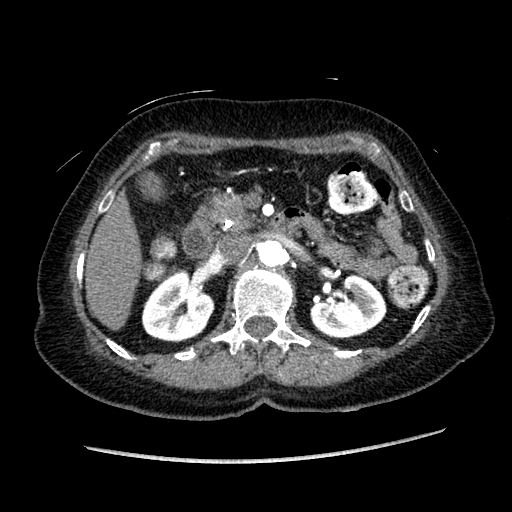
Contrast-enhanced CT, axial slice, soft-tissue window (W 350, L 50).
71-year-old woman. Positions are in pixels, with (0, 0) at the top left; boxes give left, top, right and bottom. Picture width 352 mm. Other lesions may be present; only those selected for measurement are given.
[{"finding": "mass in the head of the pancreas", "details": "29 × 19 mm", "box": "<box>214 194 246 232</box>"}]
The mass in the head of the pancreas proved to be ductal adenocarcinoma of the pancreas.